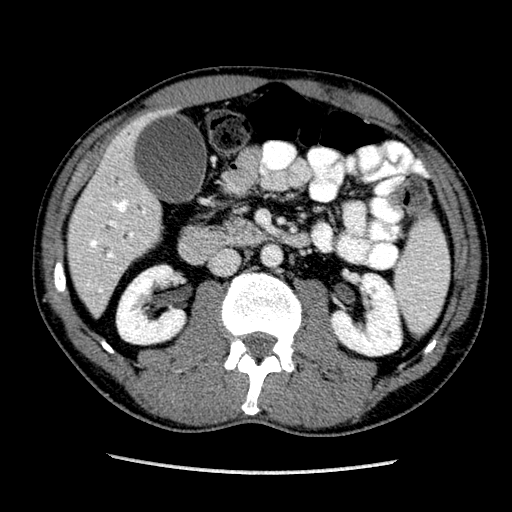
Picture 1: Axial slice of a CT, soft-tissue window (W 300, L 70).
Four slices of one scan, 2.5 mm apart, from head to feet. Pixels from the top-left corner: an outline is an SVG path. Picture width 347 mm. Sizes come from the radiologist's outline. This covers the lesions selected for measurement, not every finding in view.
Selected for measurement: The picture shows a mass in the pancreas, 2.0 cm in long axis; outline M237 218L245 219L250 224V230L242 237H229L222 232V227L224 223Z.
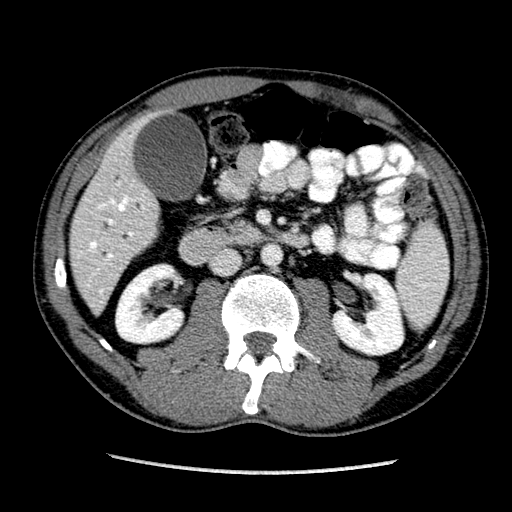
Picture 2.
Edge of the mass in the pancreas: 1.6 × 1.2 cm; outline M237 220H243L248 222L250 225V230L243 236H233L229 235L228 232L229 225Z.
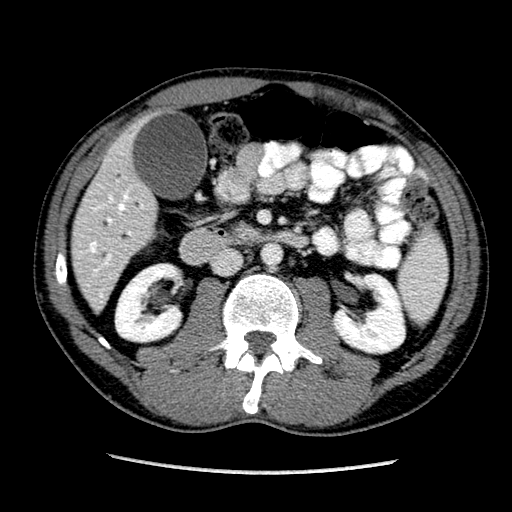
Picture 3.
The picture shows the edge of the mass in the pancreas, 1.3 × 1.1 cm; outline M238 222H244L250 226V229L246 235L238 236L233 234L232 227Z.
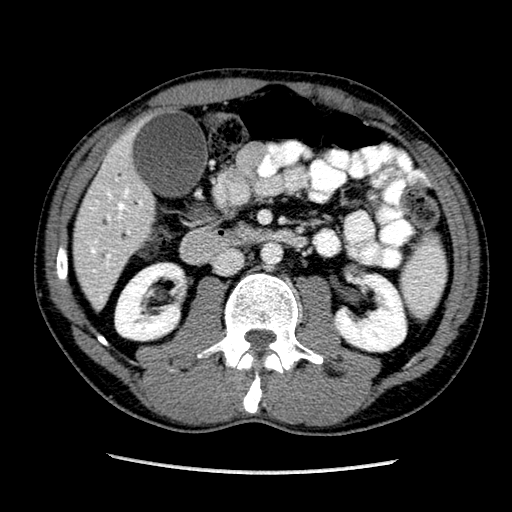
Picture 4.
Edge of the mass in the pancreas: 1.1 × 0.9 cm; outline M241 223L249 225L250 228V231L245 235H239L235 231V227Z.